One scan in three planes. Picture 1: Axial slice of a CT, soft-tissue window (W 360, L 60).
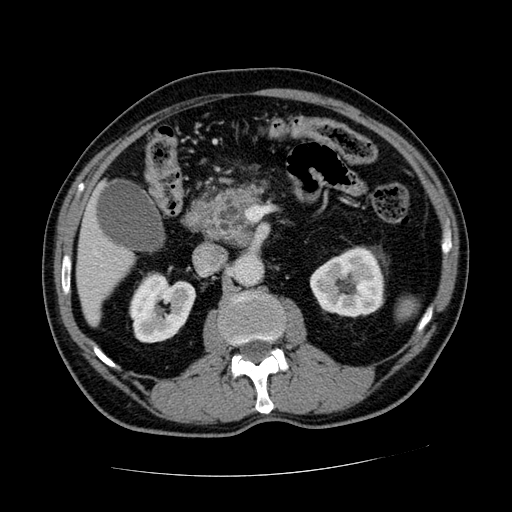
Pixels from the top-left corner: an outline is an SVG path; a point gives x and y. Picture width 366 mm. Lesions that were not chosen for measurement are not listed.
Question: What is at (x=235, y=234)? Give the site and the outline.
Answer: Outlined region in the pancreas, 4.5 × 3.8 cm, about 55 HU; outline M224 190L233 191L241 200L253 228L251 239L237 247H228L217 243L197 225L196 211L199 206Z.
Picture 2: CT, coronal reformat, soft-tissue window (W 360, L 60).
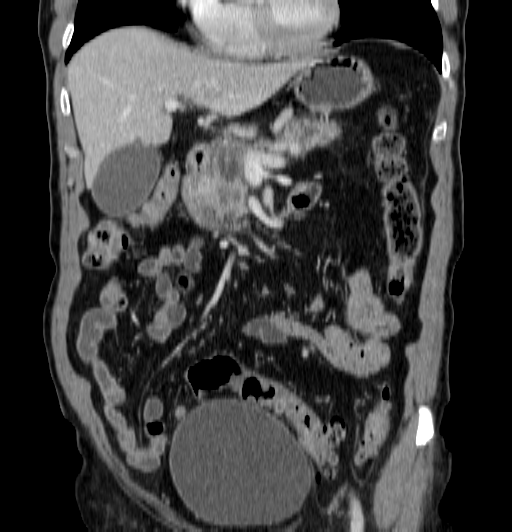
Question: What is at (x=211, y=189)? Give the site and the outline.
Answer: Outlined region in the pancreas, 5.4 × 4.1 cm, averaging 65 HU; outline M211 154H237L245 165L247 190L240 223H216L195 205L196 172L206 170Z.
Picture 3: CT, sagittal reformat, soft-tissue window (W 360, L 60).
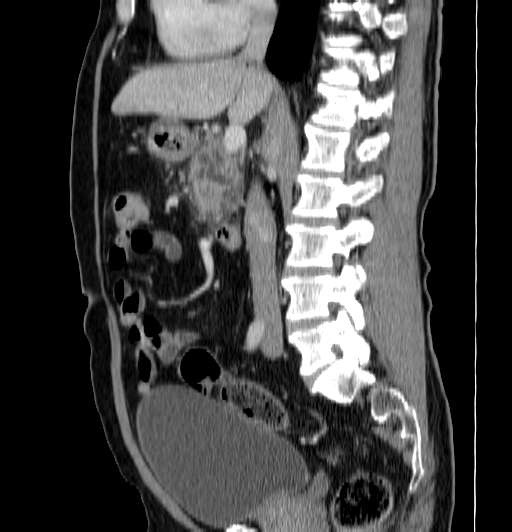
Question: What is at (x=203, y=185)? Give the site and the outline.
Answer: Outlined region in the pancreas, 5.9 cm in long axis, mean 50 HU; outline M210 154H243L246 162L240 170L247 173L231 213L220 223H199L191 204L192 162Z.
Whole outlined region in the pancreas: 4.5 × 3.8 cm across and 5.0 cm from top to bottom; volume about 42 mL.